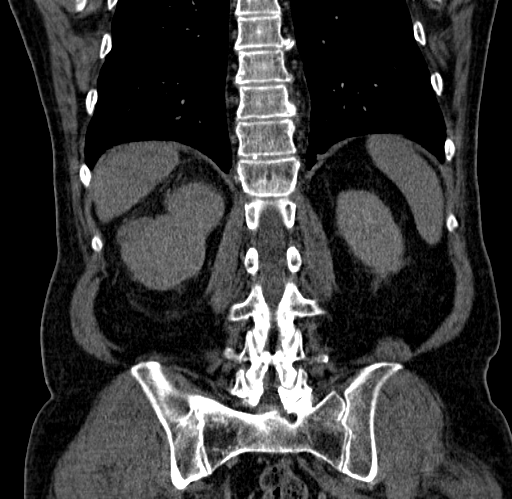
Delayed-phase CT, coronal reformat, soft-tissue window (W 450, L 110).
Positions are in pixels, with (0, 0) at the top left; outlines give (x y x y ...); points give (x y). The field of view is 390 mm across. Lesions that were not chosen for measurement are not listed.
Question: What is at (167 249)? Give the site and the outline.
Answer: Right renal mass, 69 × 58 mm, averaging 60 HU; outline (163 214 173 215 182 219 185 226 183 227 187 233 194 235 194 238 204 252 204 260 194 275 180 279 176 285 164 289 150 288 141 284 122 259 118 241 119 230 124 226 122 225 128 224 137 218 154 218).
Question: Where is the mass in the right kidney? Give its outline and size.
Answer: Outline (190 181 205 181 220 193 223 209 217 225 205 231 190 229 185 219 175 212 174 208 176 206 168 205 164 200 169 188), 47 × 35 mm, mean 55 HU.
Tissue diagnosis of the mass in the right kidney: renal cell carcinoma of the clear cell type.